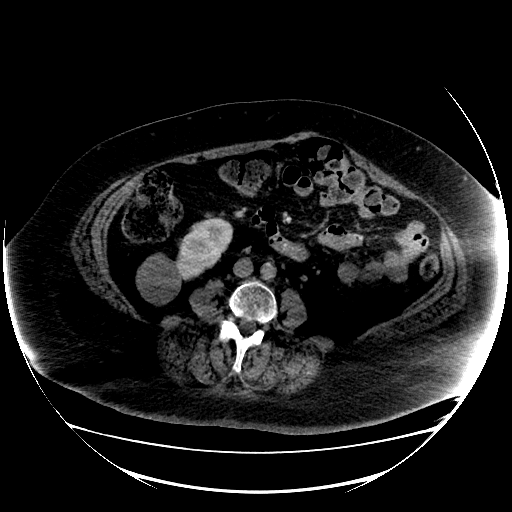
Picture 1: Contrast-enhanced CT, axial slice, soft-tissue window.
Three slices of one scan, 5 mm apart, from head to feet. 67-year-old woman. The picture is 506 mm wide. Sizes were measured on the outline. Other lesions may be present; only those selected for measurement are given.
Measured lesion: The picture shows a right renal mass, 53 × 46 mm.
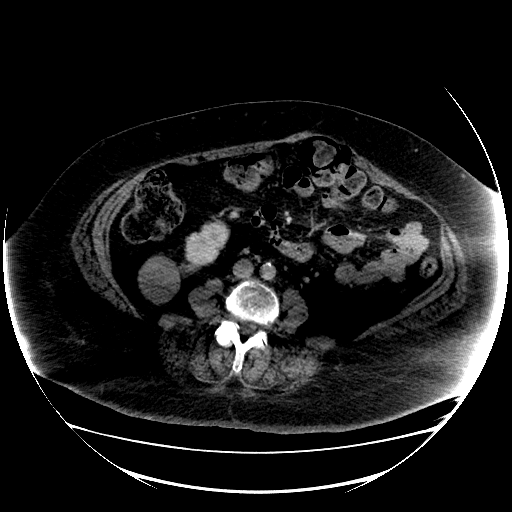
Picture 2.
Right renal mass: 50 mm in long axis.
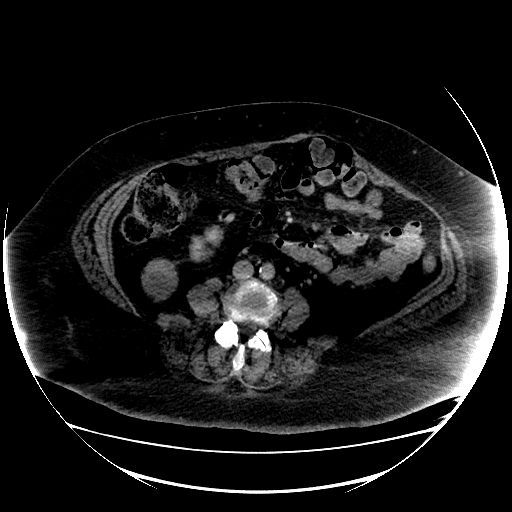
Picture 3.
The picture shows a right renal mass, 44 × 36 mm.